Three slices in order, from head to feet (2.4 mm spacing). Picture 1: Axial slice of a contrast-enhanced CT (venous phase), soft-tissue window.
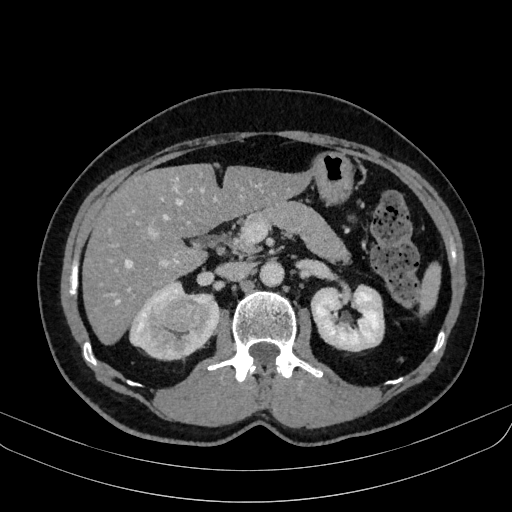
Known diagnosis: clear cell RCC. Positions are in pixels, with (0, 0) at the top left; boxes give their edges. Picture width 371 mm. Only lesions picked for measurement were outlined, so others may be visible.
The picture shows a mass in the right kidney, 2.8 × 2.4 cm; box (left=162, top=301, right=199, bottom=331).
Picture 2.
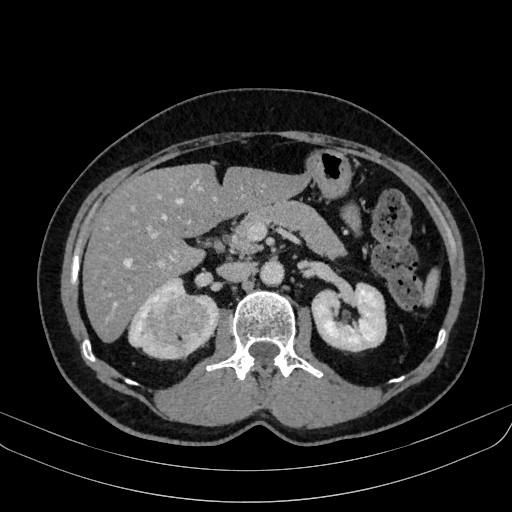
Mass in the right kidney: 2.8 × 2.3 cm; box (left=163, top=300, right=199, bottom=331).
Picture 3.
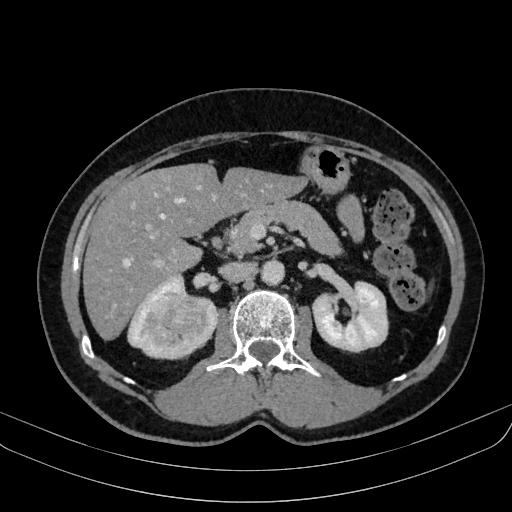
The picture shows a mass in the right kidney, 2.8 × 2.2 cm; box (left=163, top=300, right=200, bottom=330).